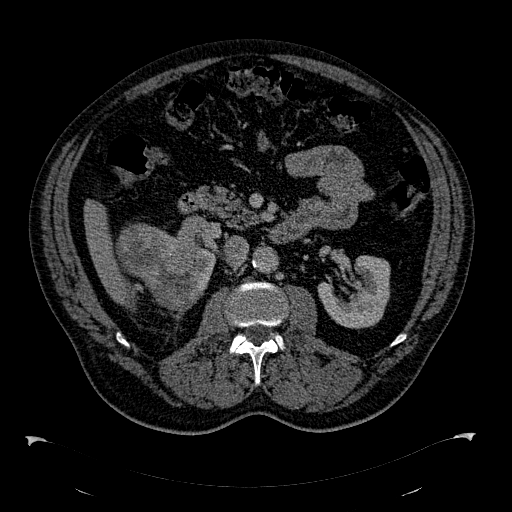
Picture 1: Axial slice of a contrast-enhanced CT, soft-tissue window (W 450, L 110).
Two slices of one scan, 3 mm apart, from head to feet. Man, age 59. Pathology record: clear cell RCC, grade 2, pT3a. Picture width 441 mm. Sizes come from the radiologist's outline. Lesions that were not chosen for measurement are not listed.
- Mass in the right kidney: 89 × 57 mm
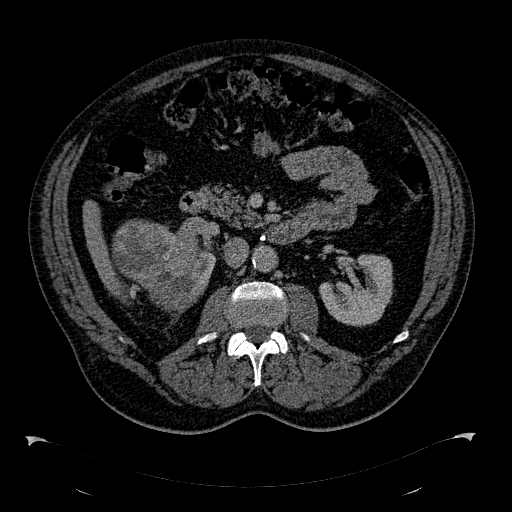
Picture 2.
| Finding | Details |
|---|---|
| Mass in the right kidney (part 1 of 2) | 93 mm in long axis |
| Mass in the right kidney (part 2 of 2) | 5 mm in long axis |